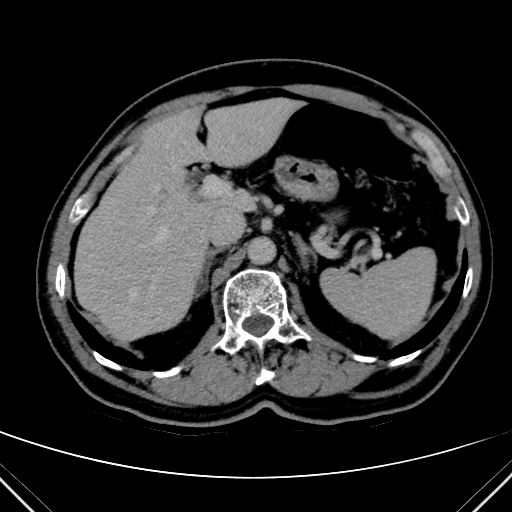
Picture 1: Axial slice of a contrast-enhanced CT, soft-tissue window, mean of 3 thin slices.
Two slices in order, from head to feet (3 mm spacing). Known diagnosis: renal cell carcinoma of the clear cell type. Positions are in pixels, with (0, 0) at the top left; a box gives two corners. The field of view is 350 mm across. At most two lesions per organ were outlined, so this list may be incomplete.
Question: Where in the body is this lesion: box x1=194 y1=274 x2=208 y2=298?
Answer: Right adrenal lesion, 1.8 cm in long axis.
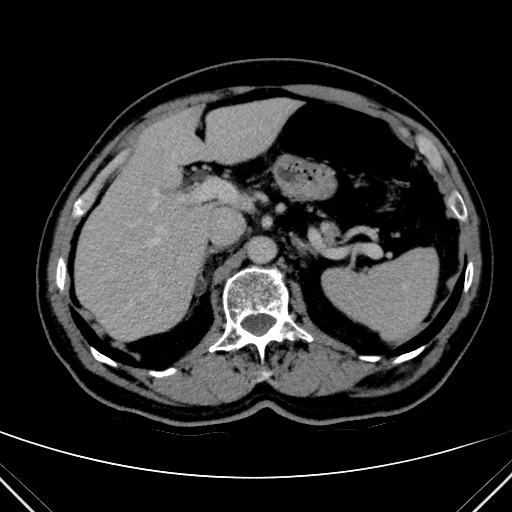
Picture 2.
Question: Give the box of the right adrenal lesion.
Answer: Box x1=194 y1=277 x2=206 y2=295, 1.3 × 0.8 cm.